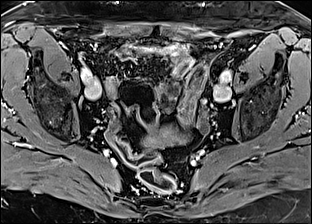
Picture 1: Post-contrast fat-suppressed T1-weighted MRI, axial slice.
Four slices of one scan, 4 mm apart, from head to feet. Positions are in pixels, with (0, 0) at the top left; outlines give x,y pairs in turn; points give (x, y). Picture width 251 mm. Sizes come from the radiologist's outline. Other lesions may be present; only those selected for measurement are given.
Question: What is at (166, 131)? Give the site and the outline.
Answer: Outer part of the uterus, 39 mm in long axis; outline (171,125,178,130,187,134,188,137,188,141,185,144,177,144,173,146,169,145,162,148,150,149,143,147,141,144,144,137,156,133,162,126).
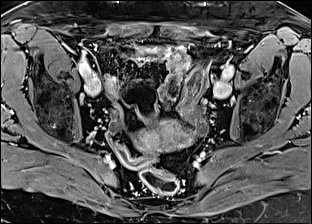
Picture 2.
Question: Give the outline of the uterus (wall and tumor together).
Answer: Outline (167,118,175,118,182,127,195,135,194,141,186,147,156,153,139,151,132,141,135,131,154,127), 51 mm in long axis.
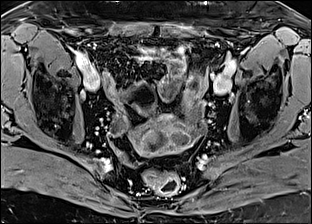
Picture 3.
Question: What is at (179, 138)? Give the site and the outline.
Answer: Uterus (wall and tumor together), 54 × 35 mm; outline (163,113,175,115,194,132,194,140,188,148,172,154,150,157,138,154,128,135,131,129).
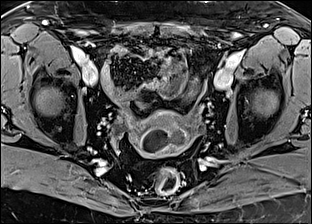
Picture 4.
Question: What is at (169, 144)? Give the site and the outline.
Answer: Uterus (wall and tumor together), 54 × 38 mm; outline (157,110,169,110,190,121,194,133,189,147,177,155,146,157,140,155,130,142,128,136,129,127,133,122,148,117).
Tissue diagnosis of the tumor in the uterus: endometrioid endometrial carcinoma.